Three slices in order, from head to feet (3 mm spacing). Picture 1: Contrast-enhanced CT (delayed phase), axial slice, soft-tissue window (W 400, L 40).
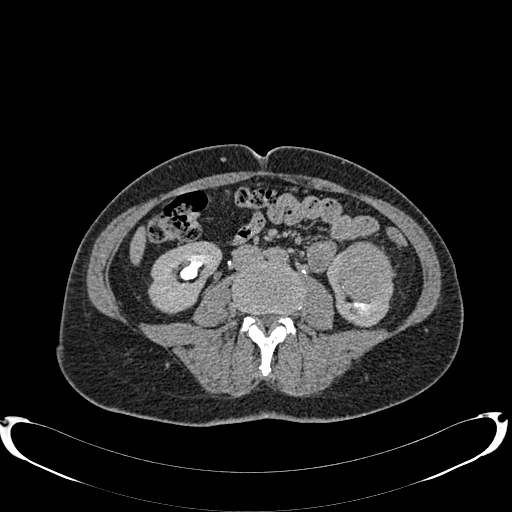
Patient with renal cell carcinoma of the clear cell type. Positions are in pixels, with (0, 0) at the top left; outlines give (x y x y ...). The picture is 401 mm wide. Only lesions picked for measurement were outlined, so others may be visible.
- Left renal mass: 45 × 40 mm; outline (360 243 369 244 378 249 386 257 391 267 388 281 371 298 364 300 357 298 344 287 340 275 343 261 349 249)
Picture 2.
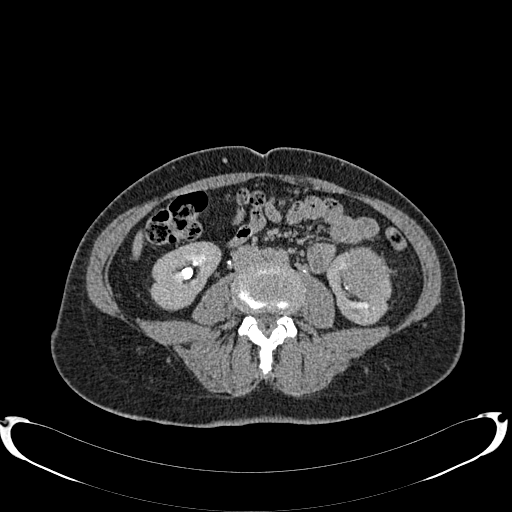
- Left renal mass: 40 × 35 mm; outline (358 247 364 247 374 253 387 267 385 278 366 296 357 295 348 285 344 274 345 260 351 251)
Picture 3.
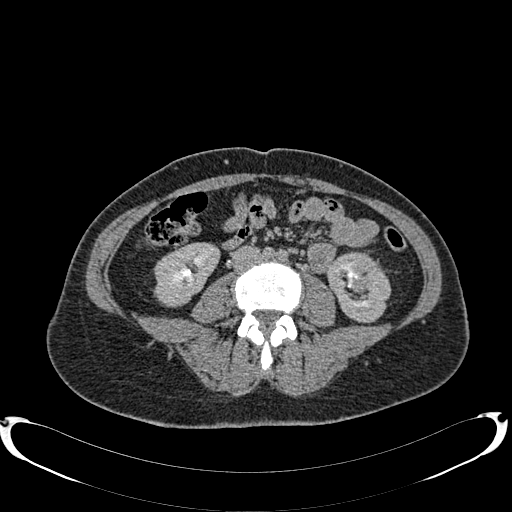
- Edge of the left renal mass: 14 × 8 mm; outline (365 259 369 262 370 264 366 269 356 271 354 270 355 266 359 261)